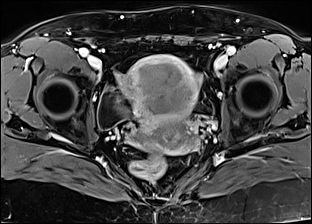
Picture 1: Post-contrast fat-suppressed T1-weighted MRI, axial slice.
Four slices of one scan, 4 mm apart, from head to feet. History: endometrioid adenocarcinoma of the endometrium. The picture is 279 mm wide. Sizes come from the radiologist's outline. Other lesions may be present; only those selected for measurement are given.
Uterus with the tumor inside it: 6.7 × 6.1 cm.
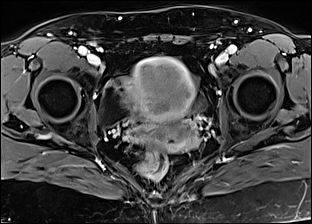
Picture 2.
The picture shows the uterus with the tumor inside it, 6.2 cm in long axis.
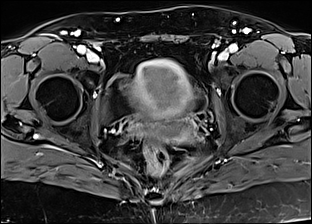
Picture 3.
The uterus with the tumor inside it is seen (5.8 × 4.7 cm).
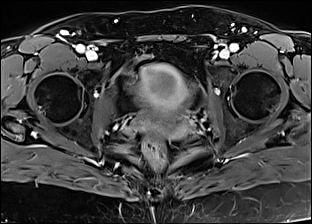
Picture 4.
Uterus: 4.9 × 4.0 cm.